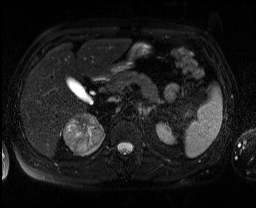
Picture 1: Axial slice of a fat-suppressed T2-weighted MRI.
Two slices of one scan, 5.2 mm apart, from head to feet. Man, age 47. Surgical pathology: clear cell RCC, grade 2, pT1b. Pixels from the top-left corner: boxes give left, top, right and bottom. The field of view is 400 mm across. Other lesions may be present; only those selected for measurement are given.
Selected for measurement: Tumor in the right kidney: 68 × 63 mm; <box>63 112 103 154</box>.
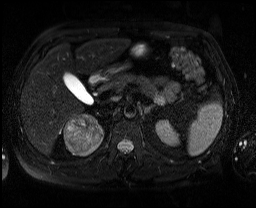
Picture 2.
Tumor in the right kidney: 65 × 61 mm; <box>63 113 101 152</box>.